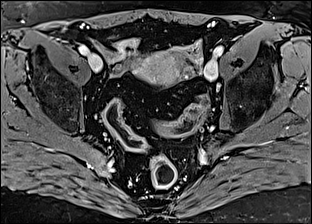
Picture 1: Axial slice of a post-contrast fat-suppressed T1-weighted MRI.
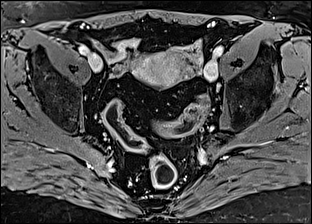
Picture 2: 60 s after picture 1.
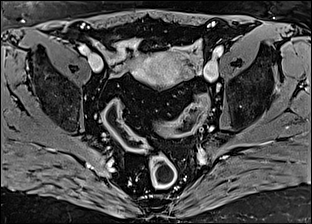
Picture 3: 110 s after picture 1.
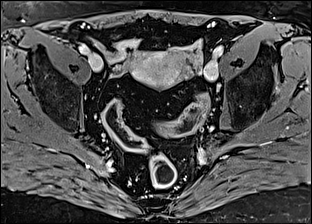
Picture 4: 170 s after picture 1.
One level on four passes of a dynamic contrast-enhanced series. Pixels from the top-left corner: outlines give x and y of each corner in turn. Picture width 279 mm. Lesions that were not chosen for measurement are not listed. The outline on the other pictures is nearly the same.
[{"finding": "uterus with the tumor inside it", "details": "52 mm in long axis", "outline": "<outline>137 50 180 51 186 58 174 83 163 90 154 89 137 80 129 68 131 57</outline>"}]
Pathology of the tumor in the uterus: endometrial carcinoma, endometrioid type.